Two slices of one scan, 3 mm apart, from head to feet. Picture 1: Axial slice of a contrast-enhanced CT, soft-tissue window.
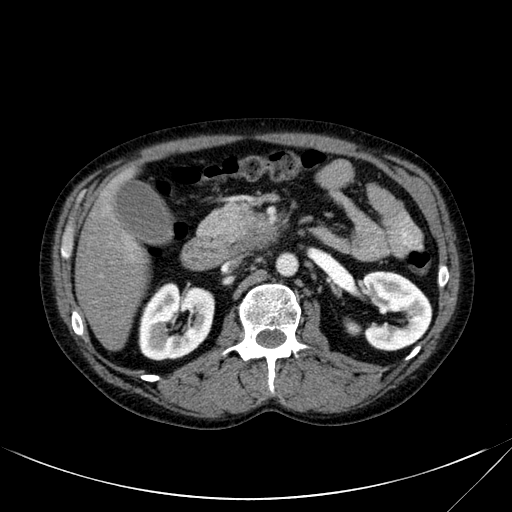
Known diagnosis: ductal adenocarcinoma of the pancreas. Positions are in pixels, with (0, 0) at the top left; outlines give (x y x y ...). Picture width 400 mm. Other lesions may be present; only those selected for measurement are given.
Selected for measurement: The picture shows a tumor in the head of the pancreas, 2.9 × 2.3 cm; outline (252 213 261 214 271 224 274 230 274 235 269 244 262 247 256 246 249 242 241 230 242 220 245 216).
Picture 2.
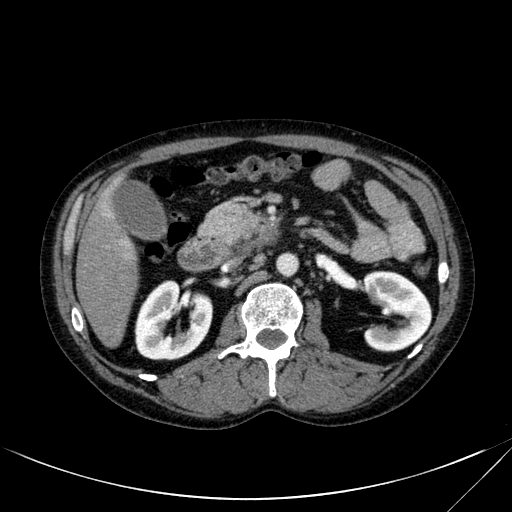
Retroperitoneal lymph node: 1.3 × 1.1 cm; outline (261 251 265 252 265 263 261 265 255 265 252 257). A tumor in the head of the pancreas is seen (2.0 × 1.5 cm); outline (264 223 271 225 277 233 278 240 275 245 264 244 259 239 258 229).